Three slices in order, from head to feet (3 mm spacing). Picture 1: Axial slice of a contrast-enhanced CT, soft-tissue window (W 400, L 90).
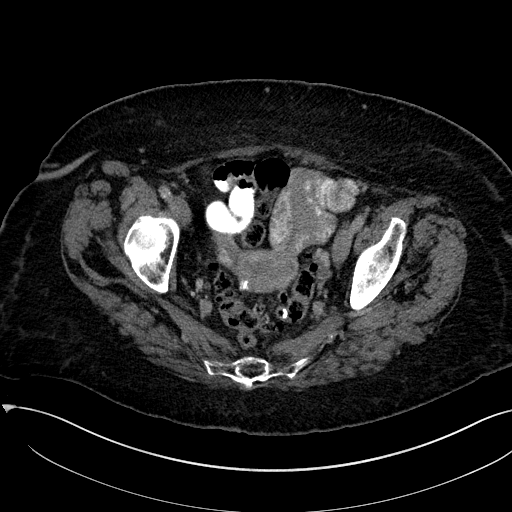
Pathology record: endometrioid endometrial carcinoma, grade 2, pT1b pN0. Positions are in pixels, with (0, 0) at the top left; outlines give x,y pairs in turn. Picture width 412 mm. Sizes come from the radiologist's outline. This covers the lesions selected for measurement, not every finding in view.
The picture shows the uterus with the tumor inside it, 51 × 35 mm; outline (253,251,271,251,295,258,297,265,290,282,279,289,263,292,242,291,238,285,236,269,241,256).
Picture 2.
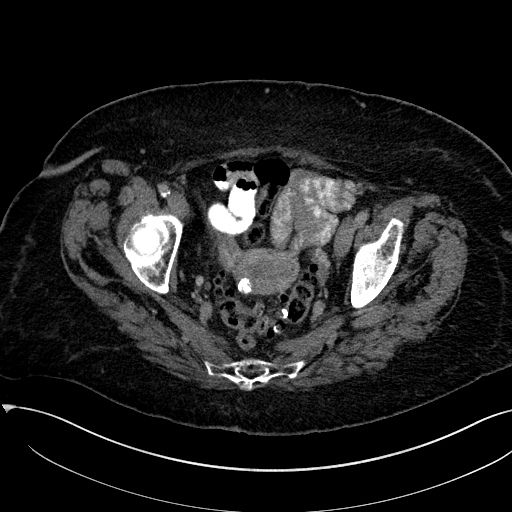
The picture shows the uterus with the tumor inside it, 55 × 40 mm; outline (270,248,295,254,298,265,297,274,283,290,262,295,245,294,237,290,233,265,240,254,254,249).
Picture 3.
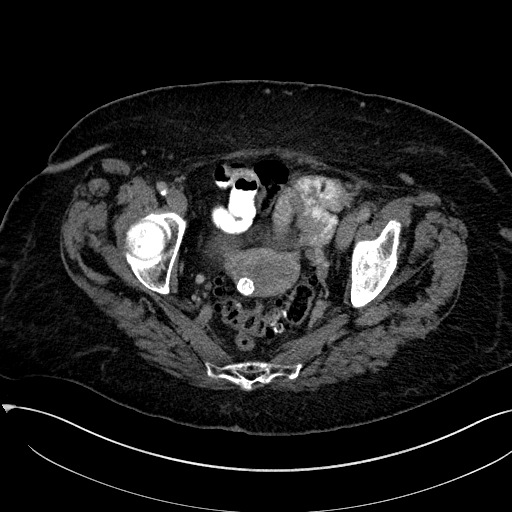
The picture shows the uterus with the tumor inside it, 60 × 39 mm; outline (269,248,298,254,299,268,296,280,287,289,273,295,241,294,226,268,228,257,240,251).